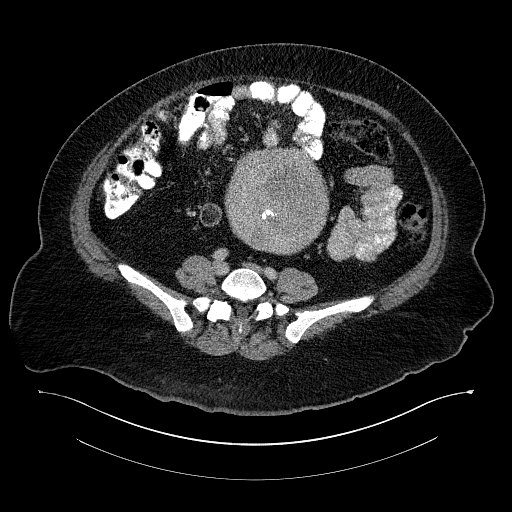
TECHNIQUE: Axial slice of a contrast-enhanced CT, soft-tissue window (W 350, L 50).
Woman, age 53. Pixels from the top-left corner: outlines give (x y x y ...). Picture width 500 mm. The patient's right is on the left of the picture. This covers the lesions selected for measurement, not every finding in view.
FINDINGS: Uterus: 10.7 × 10.0 cm, mean 80 HU; outline (290 148 309 158 320 173 327 194 326 217 316 237 296 251 279 253 263 250 242 240 232 230 225 203 227 186 239 161 254 151).